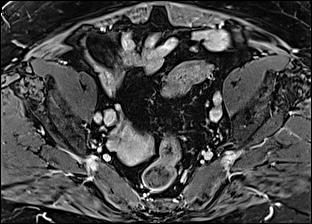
Axial slice of a post-contrast fat-suppressed T1-weighted MRI.
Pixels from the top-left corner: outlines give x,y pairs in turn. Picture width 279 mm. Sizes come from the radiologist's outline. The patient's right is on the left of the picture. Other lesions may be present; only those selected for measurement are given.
The outer part of the uterus is seen (4.2 cm in long axis); outline (127,120,138,133,143,135,148,132,154,141,154,148,152,154,145,160,131,166,125,164,119,159,117,151,117,137).